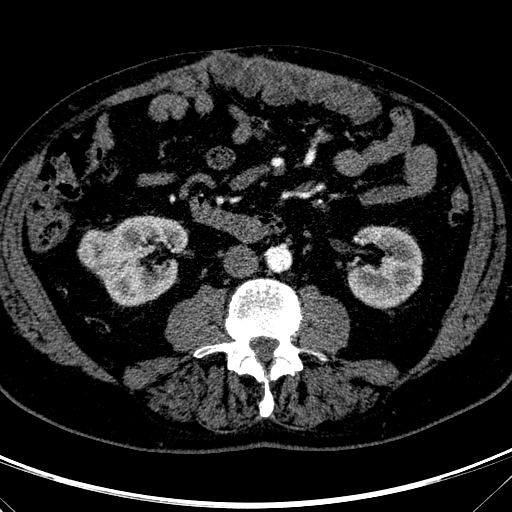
Axial slice of an arterial-phase CT, soft-tissue window (W 300, L 70).
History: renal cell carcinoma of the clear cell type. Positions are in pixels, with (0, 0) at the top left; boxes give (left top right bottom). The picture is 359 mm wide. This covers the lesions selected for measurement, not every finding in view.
Measured lesion:
- Right renal mass: 34 mm in long axis, about 105 HU; box (78 230 124 273)